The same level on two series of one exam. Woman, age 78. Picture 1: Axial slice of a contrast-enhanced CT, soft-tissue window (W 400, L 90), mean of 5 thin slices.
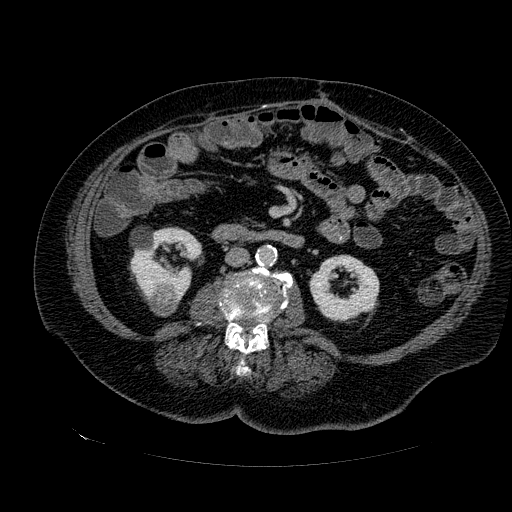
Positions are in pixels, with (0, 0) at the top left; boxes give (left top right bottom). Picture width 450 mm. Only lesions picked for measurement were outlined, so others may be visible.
A mass in the right kidney is seen (3.0 cm in long axis, averaging 85 HU); box (149 284 178 316).
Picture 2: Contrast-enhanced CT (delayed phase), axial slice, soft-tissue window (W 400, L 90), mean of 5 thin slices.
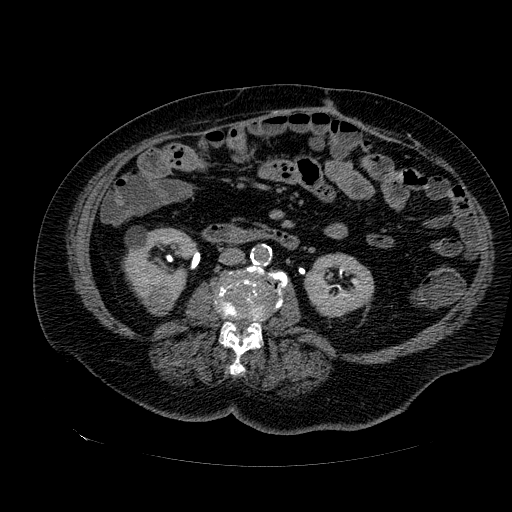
Mass in the right kidney: 3.1 × 2.6 cm, averaging 70 HU; box (145 282 174 315).
Mean attenuation of the mass in the right kidney: 85 HU on picture 1 and 70 HU on picture 2 (delayed phase).
The mass in the right kidney proved to be clear cell RCC.